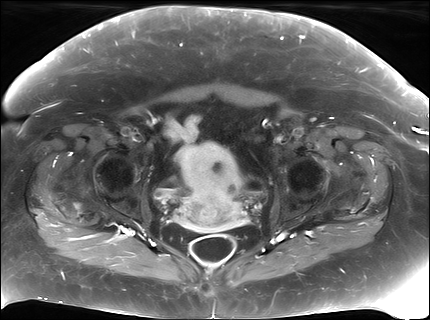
Picture 1: Post-contrast fat-suppressed T1-weighted MRI, axial slice.
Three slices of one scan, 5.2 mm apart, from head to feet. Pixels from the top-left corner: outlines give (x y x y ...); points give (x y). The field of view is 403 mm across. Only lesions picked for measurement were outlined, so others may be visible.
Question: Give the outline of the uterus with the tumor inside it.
Answer: Outline (212 141 226 146 232 154 239 169 240 189 229 204 210 206 193 198 183 182 179 160 183 146), 6.9 × 5.3 cm.
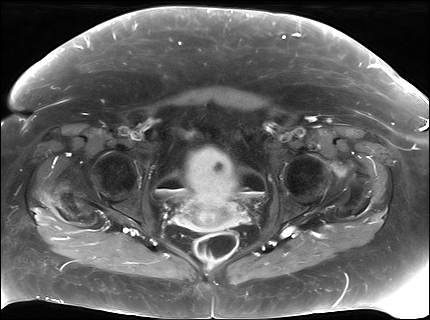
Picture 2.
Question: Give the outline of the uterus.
Answer: Outline (209 144 227 152 239 178 238 185 229 197 215 200 192 190 186 178 185 165 187 156 194 148), 5.7 × 4.6 cm.
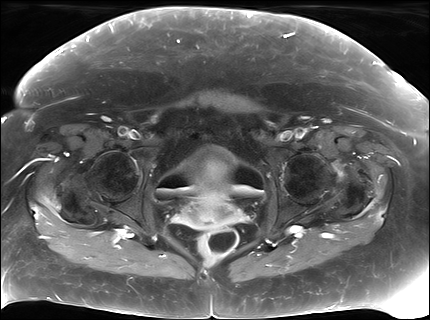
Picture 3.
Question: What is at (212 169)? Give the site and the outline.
Answer: Edge of the uterus, 2.9 × 2.8 cm; outline (212 153 217 153 226 157 230 165 230 170 229 174 223 180 210 181 203 176 202 163 207 155).
Pathology of the tumor in the uterus: endometrioid adenocarcinoma of the endometrium.